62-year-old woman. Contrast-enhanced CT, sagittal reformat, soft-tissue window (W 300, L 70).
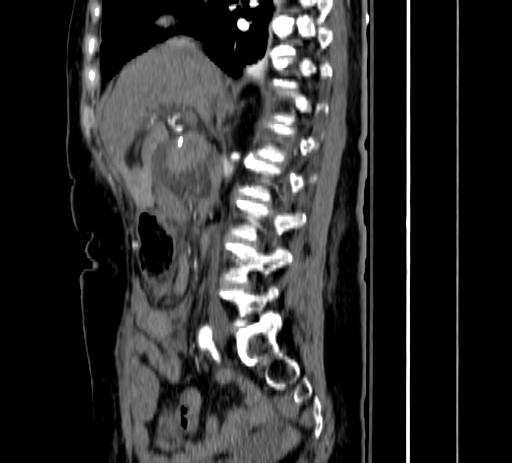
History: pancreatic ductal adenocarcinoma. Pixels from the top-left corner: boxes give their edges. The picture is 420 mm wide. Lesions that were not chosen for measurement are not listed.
FINDINGS: Pancreatic head mass: 1.6 × 1.3 cm, about 50 HU; box (left=182, top=140, right=198, bottom=154).